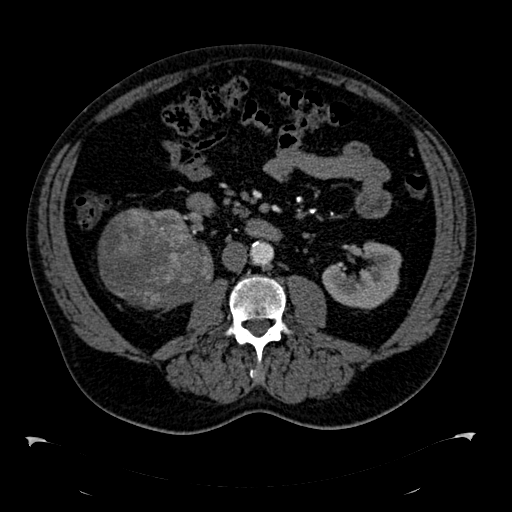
Axial slice of a contrast-enhanced CT, soft-tissue window (W 450, L 110), mean of 3 thin slices.
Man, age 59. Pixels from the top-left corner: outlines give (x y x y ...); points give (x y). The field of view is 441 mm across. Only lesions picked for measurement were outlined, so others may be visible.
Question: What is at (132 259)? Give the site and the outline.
Answer: Mass in the right kidney, 101 × 85 mm; outline (128 210 155 213 169 210 177 213 193 244 210 260 212 273 209 282 195 297 167 306 146 305 116 293 105 282 100 269 100 245 110 222).
Pathology of the mass in the right kidney: clear cell RCC.